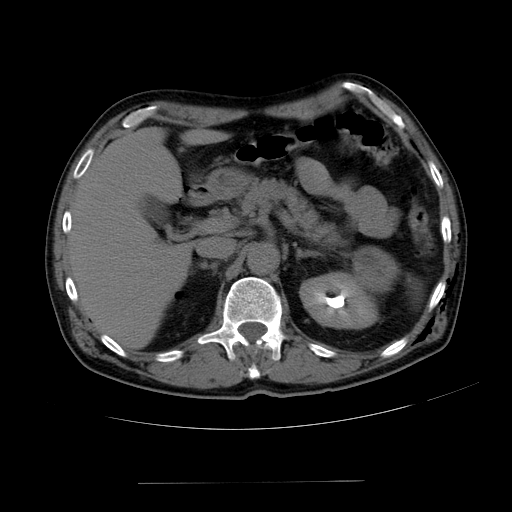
Picture 1: Axial slice of a contrast-enhanced CT, soft-tissue window (W 400, L 90).
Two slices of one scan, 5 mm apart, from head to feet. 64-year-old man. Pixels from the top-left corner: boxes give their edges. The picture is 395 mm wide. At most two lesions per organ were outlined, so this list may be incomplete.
Measured lesion: Mass in the left kidney: 41 × 34 mm, about 40 HU; box (left=352, top=245, right=400, bottom=292).
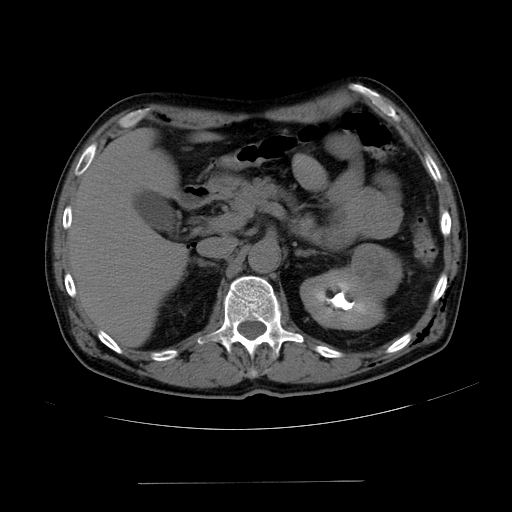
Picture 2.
The picture shows a mass in the left kidney, 46 × 38 mm, mean 50 HU; box (left=352, top=243, right=402, bottom=295).
Tissue diagnosis of the mass in the left kidney: clear cell renal cell carcinoma.